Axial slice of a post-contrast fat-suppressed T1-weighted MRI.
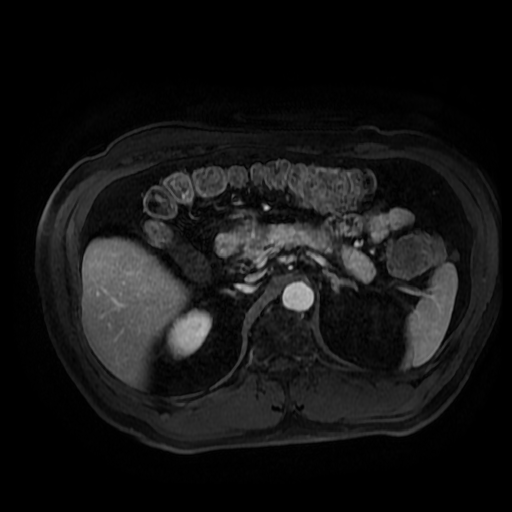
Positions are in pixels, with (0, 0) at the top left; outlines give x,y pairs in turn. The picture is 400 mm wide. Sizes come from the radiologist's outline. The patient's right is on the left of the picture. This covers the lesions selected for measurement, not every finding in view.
[{"finding": "edge of the tumor in the head of the pancreas", "details": "24 × 14 mm", "outline": "(259,226,269,226,272,229,272,235,268,244,259,250,255,251,250,249,249,242,254,237,256,228)"}]